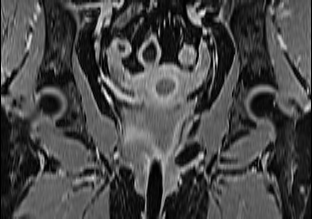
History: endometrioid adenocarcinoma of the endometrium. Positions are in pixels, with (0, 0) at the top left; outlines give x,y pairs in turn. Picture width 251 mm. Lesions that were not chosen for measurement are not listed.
The tumor-bearing uterus is seen (56 mm in long axis); outline (169,62,186,70,195,83,187,96,173,108,163,113,155,113,144,106,142,100,136,96,136,92,126,83,133,75,149,67,159,67).
Coronal reformat of a post-contrast fat-suppressed T1-weighted MRI.